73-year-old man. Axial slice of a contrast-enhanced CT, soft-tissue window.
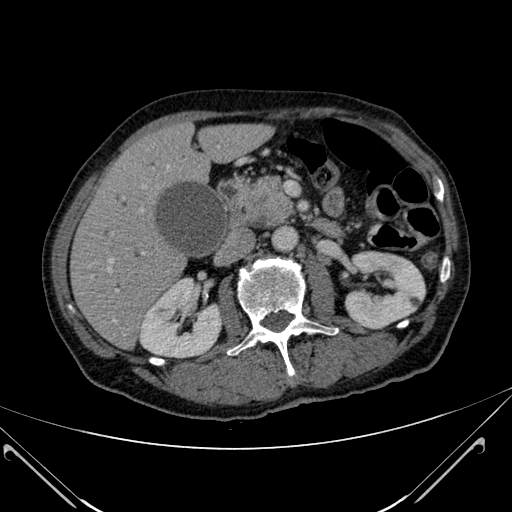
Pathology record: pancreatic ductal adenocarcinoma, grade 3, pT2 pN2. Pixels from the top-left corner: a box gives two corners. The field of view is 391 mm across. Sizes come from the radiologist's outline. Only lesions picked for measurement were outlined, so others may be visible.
- Pancreatic head mass: 11 × 7 mm; box x1=259 y1=191 x2=269 y2=204